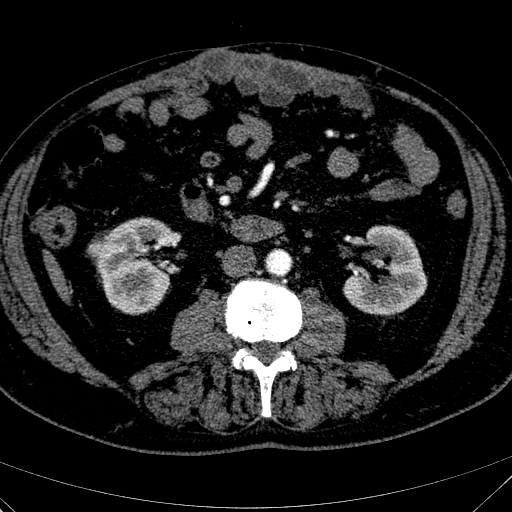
Picture 1: Contrast-enhanced CT (arterial phase), axial slice, soft-tissue window (W 300, L 70).
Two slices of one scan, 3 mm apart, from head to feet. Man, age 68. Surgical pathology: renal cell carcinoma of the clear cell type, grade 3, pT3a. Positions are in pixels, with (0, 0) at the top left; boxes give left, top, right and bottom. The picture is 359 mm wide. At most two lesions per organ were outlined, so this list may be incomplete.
FINDINGS: The edge of the tumor in the right kidney is seen (19 × 15 mm); <box>87 240 113 261</box>.
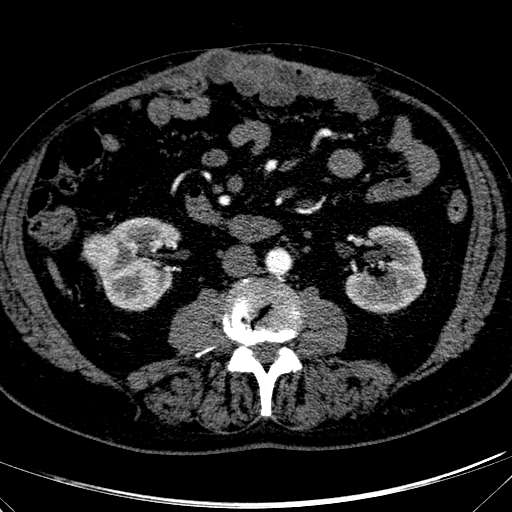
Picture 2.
FINDINGS: The picture shows a tumor in the right kidney, 28 × 23 mm, averaging 120 HU; <box>82 234 119 268</box>.